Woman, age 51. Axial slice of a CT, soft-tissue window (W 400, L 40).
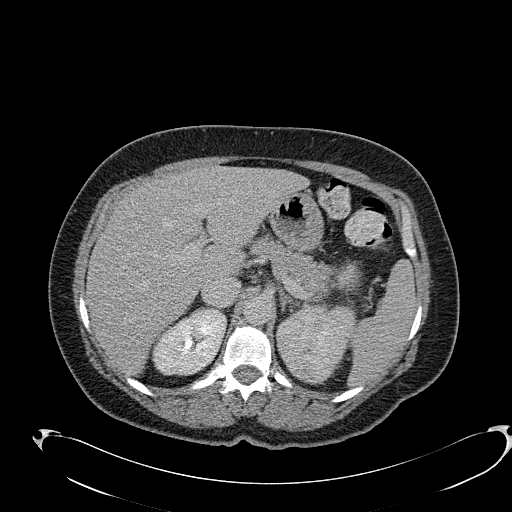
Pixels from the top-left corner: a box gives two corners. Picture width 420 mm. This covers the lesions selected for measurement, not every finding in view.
FINDINGS: The picture shows the edge of the left renal mass, 25 × 21 mm; box x1=336 y1=263 x2=360 y2=291.